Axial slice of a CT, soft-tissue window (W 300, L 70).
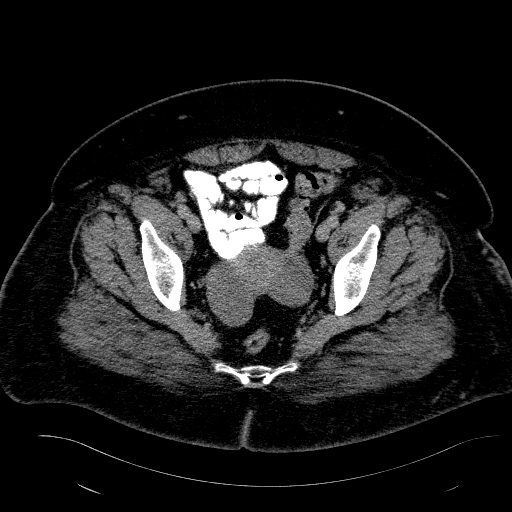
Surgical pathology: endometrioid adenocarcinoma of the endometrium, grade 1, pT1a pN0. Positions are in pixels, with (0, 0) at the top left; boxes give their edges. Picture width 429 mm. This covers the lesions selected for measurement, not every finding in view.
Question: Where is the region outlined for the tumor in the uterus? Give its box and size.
Answer: Box (left=248, top=256, right=271, bottom=281), 22 × 20 mm.
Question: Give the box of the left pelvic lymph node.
Answer: Box (left=330, top=201, right=344, bottom=215), 14 × 11 mm.